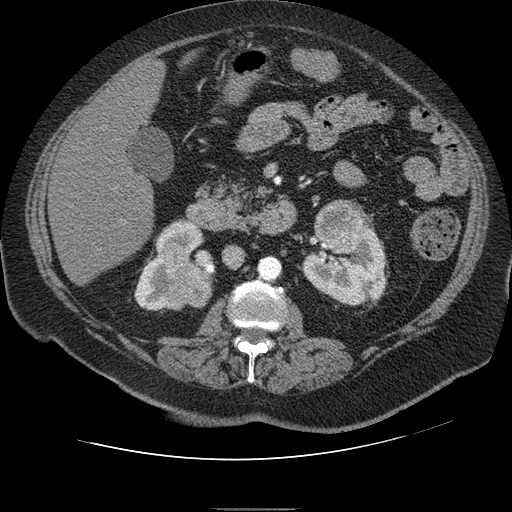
Picture 1: Contrast-enhanced CT, axial slice, soft-tissue window (W 400, L 40).
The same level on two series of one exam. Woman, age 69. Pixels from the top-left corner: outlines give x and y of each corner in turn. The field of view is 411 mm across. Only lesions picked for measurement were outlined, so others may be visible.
The picture shows a right renal mass, 58 × 34 mm, mean 90 HU; <outline>178 241 185 250 189 264 203 272 210 289 210 299 206 304 194 307 186 303 176 303 171 299 164 268 164 251 168 243</outline>.
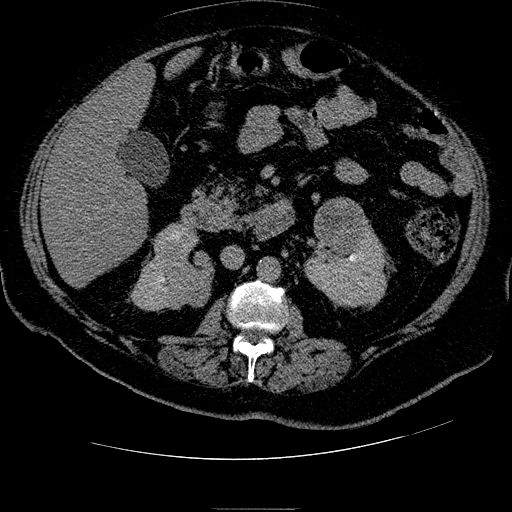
Picture 2: Contrast-enhanced CT (delayed phase), axial slice, soft-tissue window (W 300, L 70).
The picture shows a right renal mass, 59 × 40 mm, mean 60 HU; <outline>173 240 185 241 190 265 203 272 209 281 208 299 203 306 196 307 189 303 172 306 163 300 167 285 165 250</outline>.
Mean attenuation of the right renal mass: 90 HU on picture 1 and 60 HU on picture 2 (delayed phase).
The right renal mass proved to be renal cell carcinoma of the clear cell type.